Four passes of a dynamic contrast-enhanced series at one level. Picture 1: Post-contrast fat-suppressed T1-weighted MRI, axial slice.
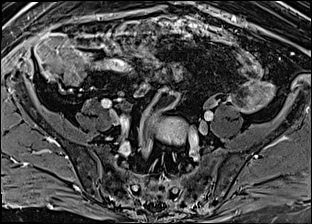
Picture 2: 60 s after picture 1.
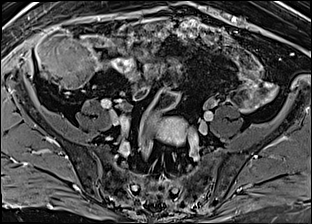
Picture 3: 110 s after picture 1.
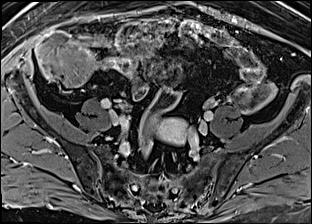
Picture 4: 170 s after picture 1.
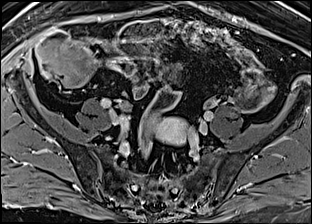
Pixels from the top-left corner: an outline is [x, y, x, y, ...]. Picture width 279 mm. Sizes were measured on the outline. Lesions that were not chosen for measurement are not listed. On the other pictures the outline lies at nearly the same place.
FINDINGS: Uterus: 38 × 26 mm; outline [154, 114, 157, 114, 161, 116, 162, 119, 167, 117, 181, 118, 186, 125, 186, 135, 184, 142, 180, 145, 177, 145, 160, 140, 154, 133, 150, 125, 149, 121, 150, 116].